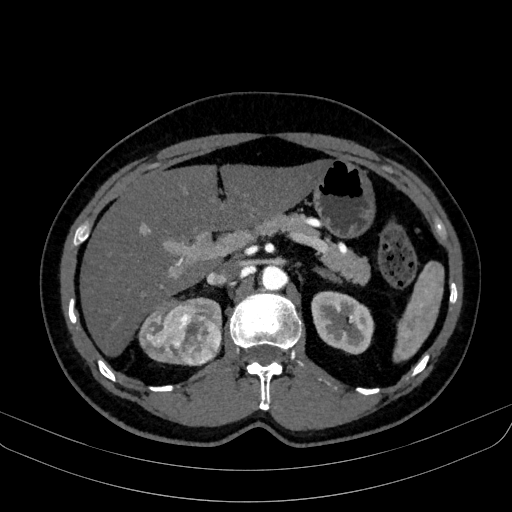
Picture 1: Axial slice of an arterial-phase CT, soft-tissue window (W 400, L 90).
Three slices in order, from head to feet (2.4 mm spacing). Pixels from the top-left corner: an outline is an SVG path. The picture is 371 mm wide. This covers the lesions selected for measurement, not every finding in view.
- Mass in the right kidney (no. 1): 2.4 × 1.4 cm, averaging 160 HU; outline M178 306H184L191 308L192 313L186 322L171 330H166L164 328L163 325L167 314L173 308Z
- Mass in the right kidney (no. 2): 3.7 × 3.6 cm, mean 115 HU; outline M195 315L204 316L216 322L220 329L221 337L214 357L202 364L193 365L183 360L171 339L178 328Z
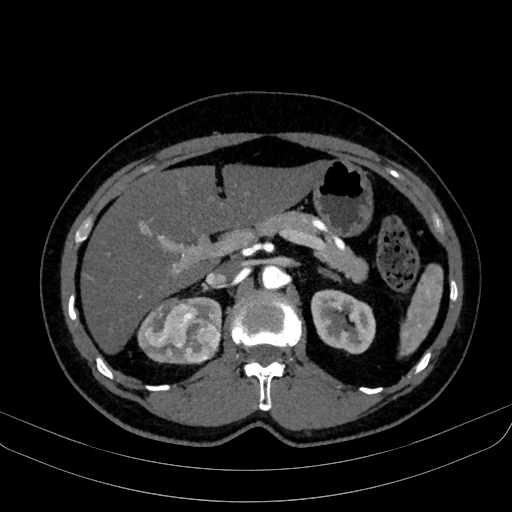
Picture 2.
- Mass in the right kidney (no. 1): 2.7 × 1.6 cm, mean 160 HU; outline M181 304L194 309V316L182 330L173 334H165L164 324L171 308Z
- Mass in the right kidney (no. 2): 3.5 × 3.1 cm, about 120 HU; outline M194 319H206L219 331V341L215 351L207 359L201 362L188 361L174 345L175 335L183 331Z
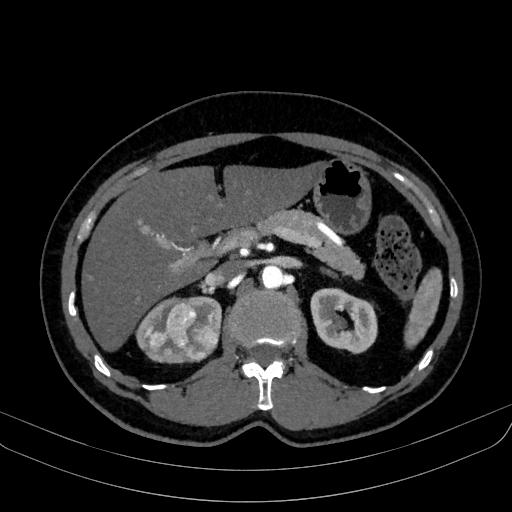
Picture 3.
- Mass in the right kidney (no. 1): 2.7 × 1.8 cm, about 160 HU; outline M181 303L190 305L194 309L196 314L192 323L177 334L173 335H168L166 332L165 324L170 309L175 305Z
- Outer part of the mass in the right kidney (no. 2): 3.0 cm in long axis; outline M197 324L209 325L214 327L218 333L216 346L203 359L195 360L189 358L179 346L180 338Z
Tissue diagnosis of the mass in the right kidney (no. 2): clear cell renal cell carcinoma.